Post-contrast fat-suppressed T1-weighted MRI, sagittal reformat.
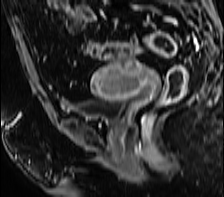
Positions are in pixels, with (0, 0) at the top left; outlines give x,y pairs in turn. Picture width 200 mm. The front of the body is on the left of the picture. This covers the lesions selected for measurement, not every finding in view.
[{"finding": "uterine tumor", "details": "46 × 32 mm", "outline": "(120,60,135,60,142,65,142,75,138,77,140,84,133,93,127,94,126,97,108,97,99,93,97,83,103,69,118,68,113,66,113,63)"}]
Pathology of the uterine tumor: endometrioid adenocarcinoma of the endometrium.